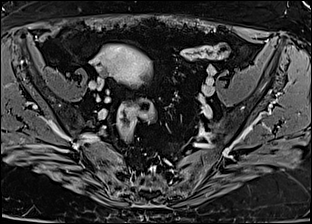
Axial slice of a post-contrast fat-suppressed T1-weighted MRI.
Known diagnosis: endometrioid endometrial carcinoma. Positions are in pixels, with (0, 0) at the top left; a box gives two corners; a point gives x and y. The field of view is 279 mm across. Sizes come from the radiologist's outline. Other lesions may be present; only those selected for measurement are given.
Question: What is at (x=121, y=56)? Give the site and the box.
Answer: Outer part of the uterus, 53 × 33 mm; box x1=103 y1=43 x2=152 y2=87.